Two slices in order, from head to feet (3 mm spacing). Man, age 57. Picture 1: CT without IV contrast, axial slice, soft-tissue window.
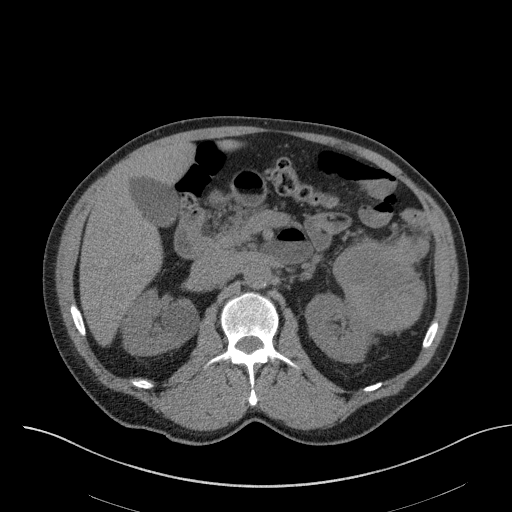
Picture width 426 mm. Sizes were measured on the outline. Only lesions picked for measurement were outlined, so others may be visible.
Selected for measurement:
- Left renal mass: 8.4 × 8.0 cm
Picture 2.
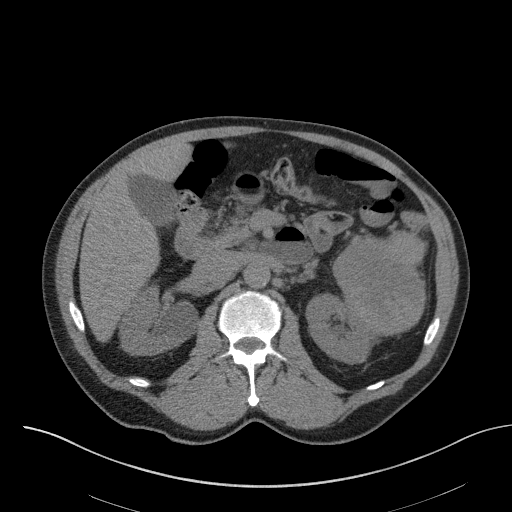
- Left renal mass: 9.0 cm in long axis
Tissue diagnosis of the left renal mass: clear cell renal cell carcinoma.